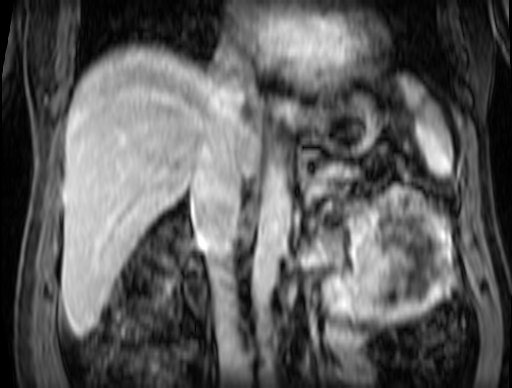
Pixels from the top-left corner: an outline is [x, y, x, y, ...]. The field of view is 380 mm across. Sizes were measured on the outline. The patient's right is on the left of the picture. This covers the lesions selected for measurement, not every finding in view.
Measured lesion:
- Mass in the left kidney: 104 × 81 mm; outline [368, 190, 414, 190, 421, 200, 444, 211, 446, 224, 452, 228, 451, 293, 413, 322, 377, 322, 353, 290, 348, 261, 347, 228, 351, 223, 347, 211, 355, 199]
The mass in the left kidney proved to be renal cell carcinoma of the clear cell type.
Coronal reformat of a post-contrast fat-suppressed T1-weighted MRI.